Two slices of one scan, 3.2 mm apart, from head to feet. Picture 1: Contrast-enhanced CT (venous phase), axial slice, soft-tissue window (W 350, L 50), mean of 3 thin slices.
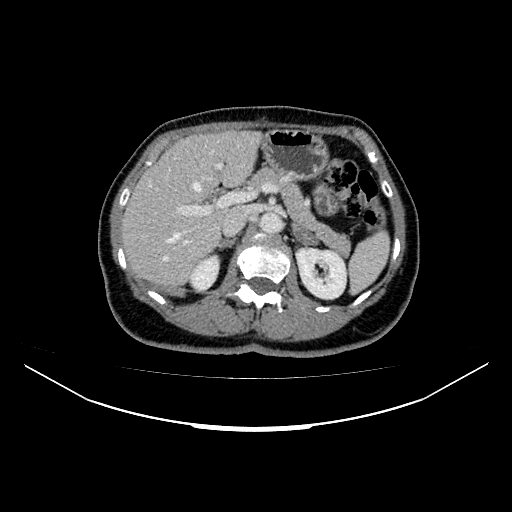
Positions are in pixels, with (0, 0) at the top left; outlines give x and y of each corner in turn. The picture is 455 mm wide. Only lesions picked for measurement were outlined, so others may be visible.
The picture shows the whole right adrenal gland, 19 mm in long axis; <outline>234 238 236 239 236 242 233 246 225 249 219 249 217 247 220 241 225 239</outline>. The picture shows a retroperitoneal lymph node, 32 × 14 mm; <outline>295 222 308 229 317 238 319 244 307 245 300 243 293 233 291 223</outline>.
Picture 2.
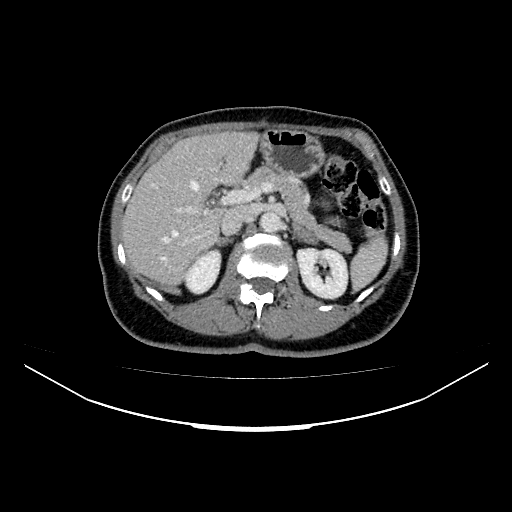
The picture shows the whole right adrenal gland, 15 × 10 mm; <outline>220 237 230 237 232 240 229 246 219 247 216 243</outline>. Retroperitoneal lymph node: 11 mm in short axis; <outline>295 222 313 234 317 240 316 244 309 244 297 239 294 235 291 223</outline>.